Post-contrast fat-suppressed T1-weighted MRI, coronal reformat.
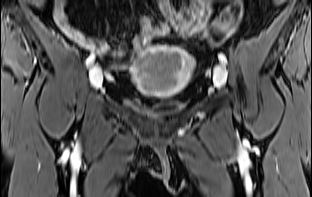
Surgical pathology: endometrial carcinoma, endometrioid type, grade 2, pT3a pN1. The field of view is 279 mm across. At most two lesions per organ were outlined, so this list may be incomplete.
Tumor-bearing uterus: 60 × 49 mm.